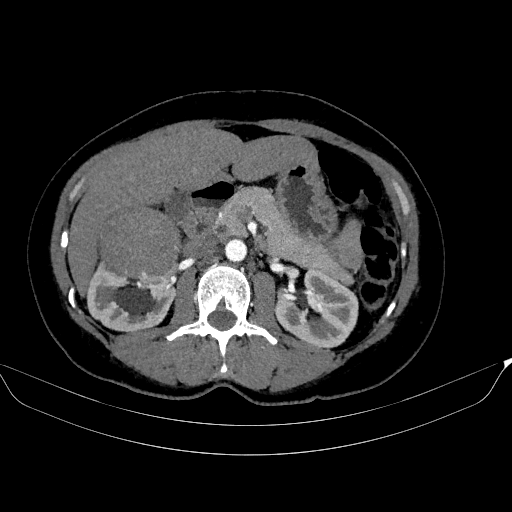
Arterial-phase CT, axial slice, soft-tissue window.
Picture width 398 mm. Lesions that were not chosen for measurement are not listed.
A tumor in the right kidney is seen (64 × 57 mm).
The tumor in the right kidney proved to be clear cell renal cell carcinoma.